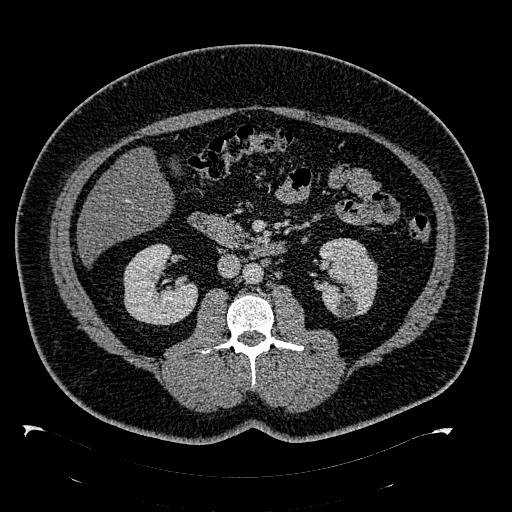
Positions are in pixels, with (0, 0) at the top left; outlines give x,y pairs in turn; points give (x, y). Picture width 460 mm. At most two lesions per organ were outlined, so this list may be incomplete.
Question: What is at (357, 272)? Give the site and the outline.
Answer: Tumor in the left kidney, 35 × 31 mm, about 90 HU; outline (345,249,351,249,358,251,365,258,366,263,366,271,363,277,360,280,354,282,341,282,333,279,330,274,328,266,329,260,331,255,337,251).
The tumor in the left kidney proved to be clear cell RCC.
Axial slice of a contrast-enhanced CT (venous phase), soft-tissue window (W 350, L 50), mean of 3 thin slices.